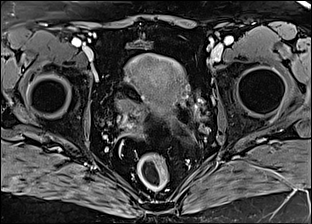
Picture 1: Post-contrast fat-suppressed T1-weighted MRI, axial slice.
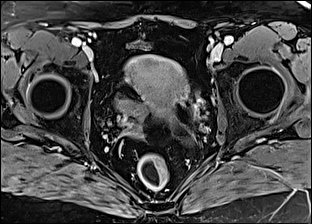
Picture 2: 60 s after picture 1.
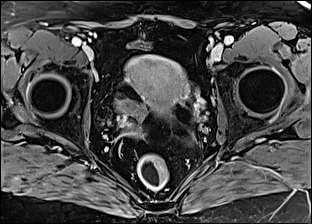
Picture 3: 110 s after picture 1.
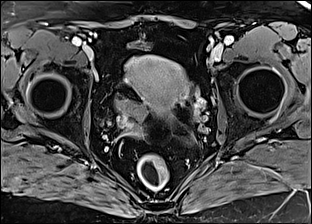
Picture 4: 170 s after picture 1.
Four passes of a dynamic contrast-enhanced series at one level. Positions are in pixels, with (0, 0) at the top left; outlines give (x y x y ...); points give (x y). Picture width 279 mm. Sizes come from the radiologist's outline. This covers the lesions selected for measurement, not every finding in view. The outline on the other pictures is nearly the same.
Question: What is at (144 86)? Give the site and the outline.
Answer: Tumor-bearing uterus, 6.0 × 4.7 cm; outline (156 55 175 62 184 69 187 84 170 112 160 116 155 115 125 75 124 66 133 56).
Pathology of the tumor in the uterus: endometrioid endometrial carcinoma.